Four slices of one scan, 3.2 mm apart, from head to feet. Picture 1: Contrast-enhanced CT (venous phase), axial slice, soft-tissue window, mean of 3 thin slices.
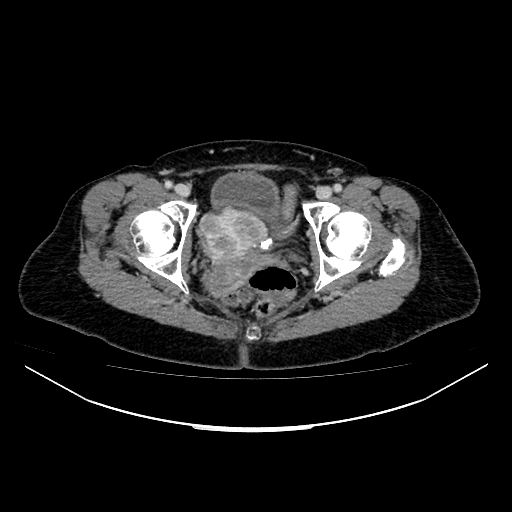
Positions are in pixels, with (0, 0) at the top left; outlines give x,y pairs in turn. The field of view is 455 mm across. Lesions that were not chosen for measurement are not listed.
- Uterus with the tumor inside it: 64 × 51 mm; outline (226,206,253,214,263,221,267,237,258,246,246,251,240,258,219,262,209,257,197,231,203,215,209,212,218,215)
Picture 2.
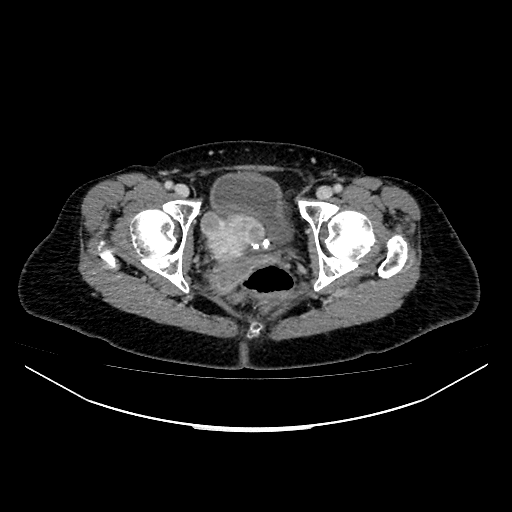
- Uterus with the tumor inside it: 58 × 44 mm; outline (207,213,224,219,230,214,244,213,262,224,264,230,262,240,251,243,239,257,222,262,217,262,208,250,207,240,200,226,203,216)
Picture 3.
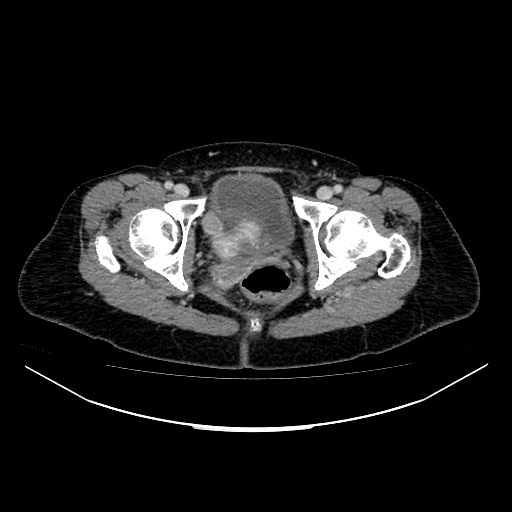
- Uterus: 55 × 32 mm; outline (208,211,213,211,227,234,234,232,239,224,252,221,260,227,261,235,258,241,240,244,233,257,221,258,212,249,211,236,204,231,202,219)
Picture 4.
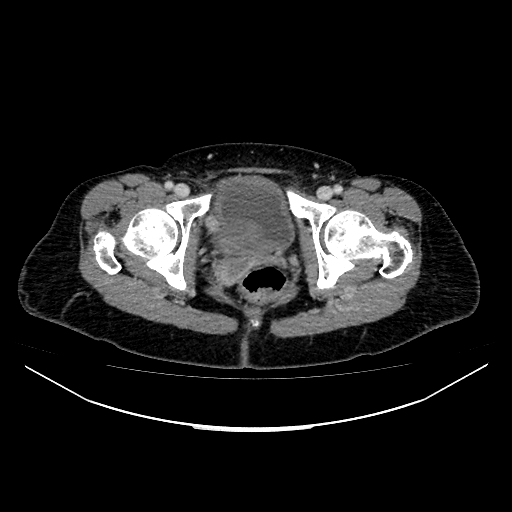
- Outer part of the uterus: 16 mm in long axis; outline (208,216,214,217,218,223,218,229,216,231,212,231,207,227,205,220)
The tumor in the uterus proved to be endometrial carcinoma, endometrioid type.